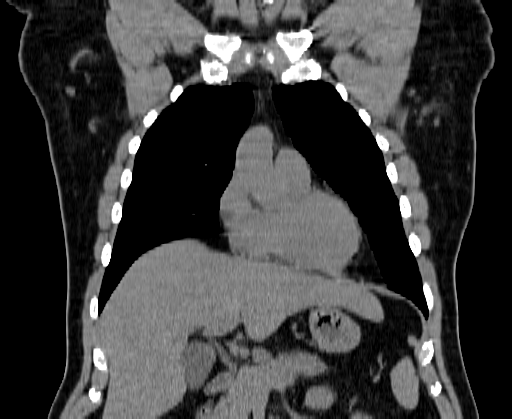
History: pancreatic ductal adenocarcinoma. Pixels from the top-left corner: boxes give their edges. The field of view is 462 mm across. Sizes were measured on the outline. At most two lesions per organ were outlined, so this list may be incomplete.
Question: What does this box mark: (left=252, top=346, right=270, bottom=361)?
Answer: Lymph node, 1.8 cm in short axis.
CT, coronal reformat, soft-tissue window (W 350, L 50).